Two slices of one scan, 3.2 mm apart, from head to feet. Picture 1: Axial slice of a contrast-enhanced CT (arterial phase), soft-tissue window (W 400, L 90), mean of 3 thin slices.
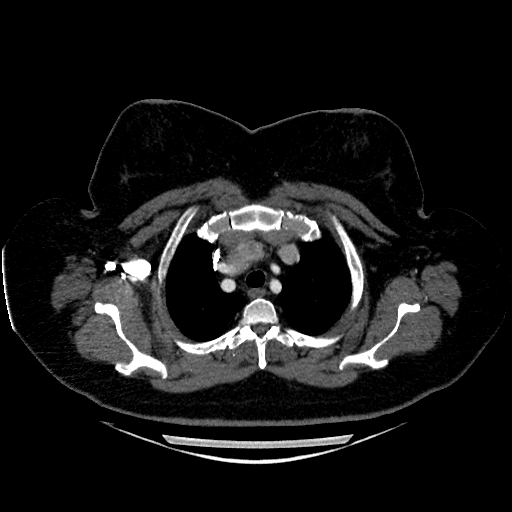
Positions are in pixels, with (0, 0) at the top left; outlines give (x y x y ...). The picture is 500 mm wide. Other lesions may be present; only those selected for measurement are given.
The picture shows a mass in the thyroid, 37 × 23 mm, about 75 HU; outline (246 241 256 241 261 244 263 254 261 259 245 267 236 268 229 265 228 257 232 247).
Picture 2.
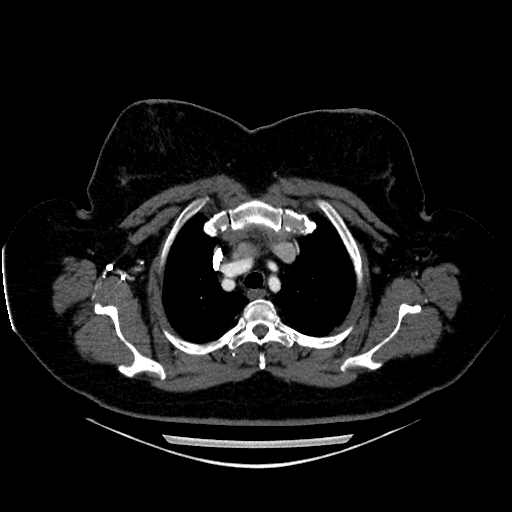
The edge of the mass in the thyroid is seen (28 × 16 mm); outline (249 242 257 245 258 250 249 257 240 260 234 260 232 258 232 251 239 244).